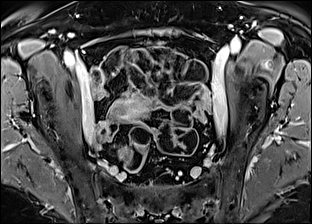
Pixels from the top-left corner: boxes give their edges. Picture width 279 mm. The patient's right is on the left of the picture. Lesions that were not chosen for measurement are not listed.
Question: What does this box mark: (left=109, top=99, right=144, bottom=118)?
Answer: Outer part of the uterus, 3.3 cm in long axis.
Oblique axial slice of a post-contrast fat-suppressed T1-weighted MRI.